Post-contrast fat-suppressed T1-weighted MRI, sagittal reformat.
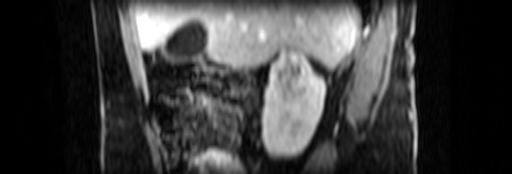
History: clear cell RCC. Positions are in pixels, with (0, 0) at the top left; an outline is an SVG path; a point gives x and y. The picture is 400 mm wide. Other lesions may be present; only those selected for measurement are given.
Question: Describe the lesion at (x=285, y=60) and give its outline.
Answer: Mass in the right kidney, 37 × 32 mm; outline M282 46L290 51H300L309 67L308 75L301 86L295 91H280L276 88L269 75L270 67L279 56Z.